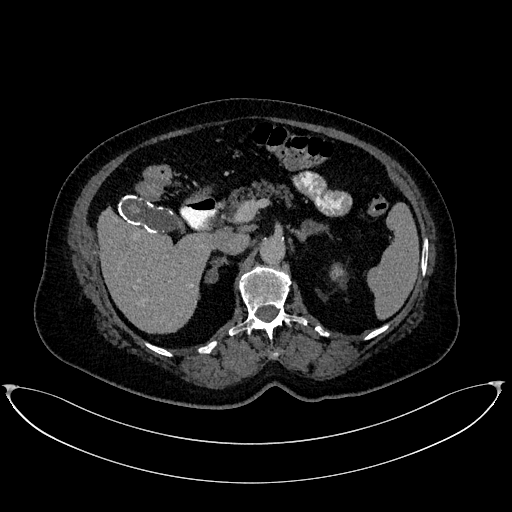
TECHNIQUE: Axial slice of a venous-phase CT, soft-tissue window (W 400, L 90).
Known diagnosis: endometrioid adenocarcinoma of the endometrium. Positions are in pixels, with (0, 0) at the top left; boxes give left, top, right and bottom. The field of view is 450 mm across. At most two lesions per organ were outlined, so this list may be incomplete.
FINDINGS:
1. The picture shows a lesion in the right adrenal gland, 13 mm in long axis, mean 25 HU; <box>205 269 217 283</box>.
2. The picture shows a left adrenal lesion, 16 mm in long axis, about 25 HU; <box>301 219 317 235</box>.